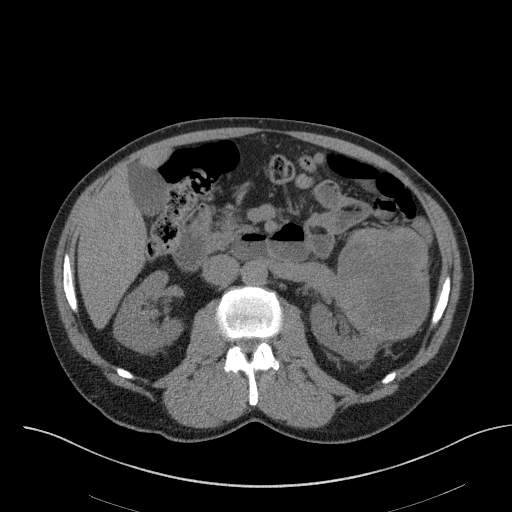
Picture 1: CT without IV contrast, axial slice, soft-tissue window (W 400, L 40).
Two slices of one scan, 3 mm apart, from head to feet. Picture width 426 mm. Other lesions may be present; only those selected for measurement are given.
FINDINGS: The picture shows a tumor in the left kidney, 98 mm in long axis, mean 25 HU.
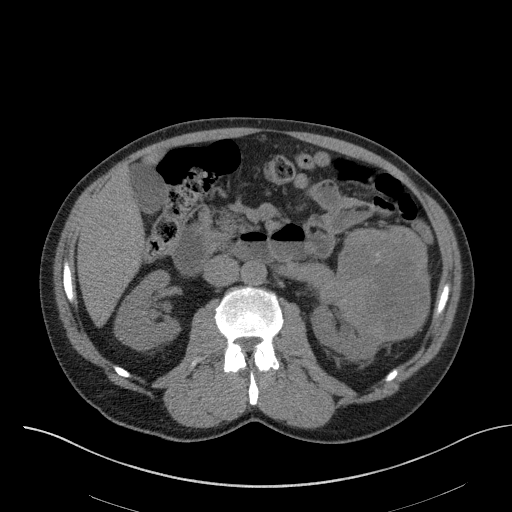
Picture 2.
FINDINGS: The picture shows a tumor in the left kidney, 99 mm in long axis, about 25 HU.
IMPRESSION: Tissue diagnosis of the tumor in the left kidney: renal cell carcinoma of the clear cell type.